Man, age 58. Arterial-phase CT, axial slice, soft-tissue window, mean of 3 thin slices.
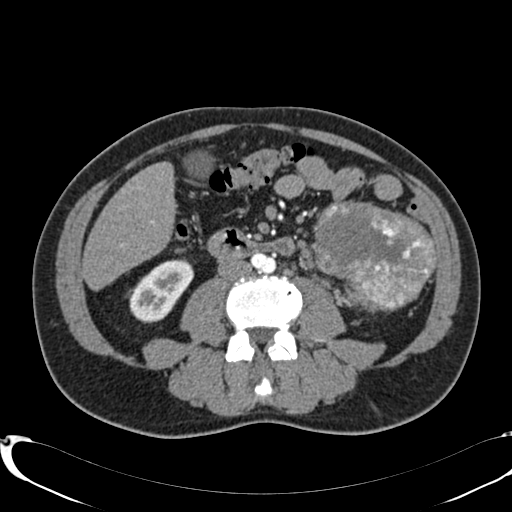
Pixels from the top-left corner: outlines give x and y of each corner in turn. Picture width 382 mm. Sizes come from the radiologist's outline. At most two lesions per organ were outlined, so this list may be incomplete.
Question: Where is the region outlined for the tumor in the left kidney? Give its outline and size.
Answer: <outline>341 200 360 201 406 217 430 235 435 246 435 264 414 299 389 310 369 309 359 304 345 279 320 270 316 261 316 226 321 212 328 205</outline>, 95 × 73 mm.
The tumor in the left kidney proved to be clear cell RCC.